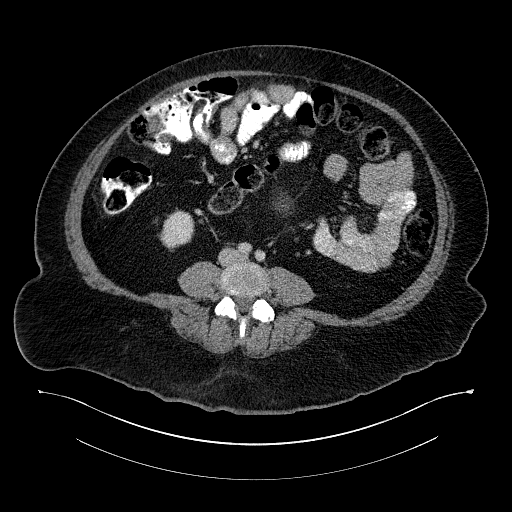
Picture 1: Axial slice of a contrast-enhanced CT, soft-tissue window.
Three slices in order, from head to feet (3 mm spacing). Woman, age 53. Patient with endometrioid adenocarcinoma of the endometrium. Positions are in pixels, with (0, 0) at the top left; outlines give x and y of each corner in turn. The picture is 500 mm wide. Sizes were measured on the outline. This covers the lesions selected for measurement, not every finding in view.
The outer part of the uterus is seen (23 × 18 mm); <outline>280 193 286 193 290 197 290 209 288 213 284 215 278 214 273 203 274 197</outline>.
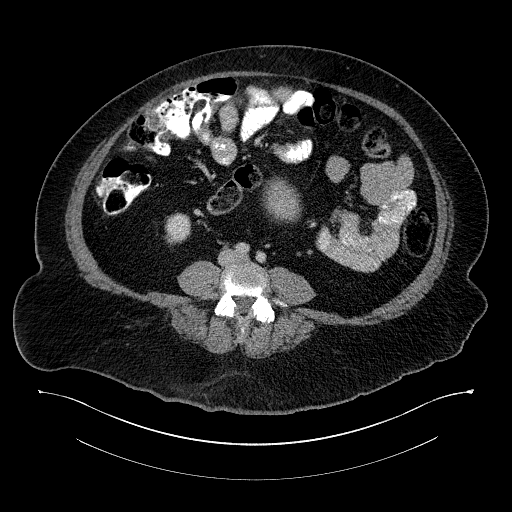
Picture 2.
The picture shows the outer part of the uterus, 47 × 36 mm; <outline>276 177 287 179 298 196 300 216 295 221 285 221 267 214 264 208 265 190 269 181</outline>.
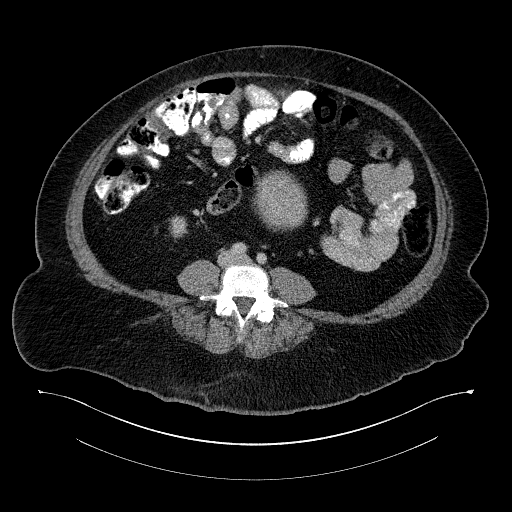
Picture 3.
The outer part of the uterus is seen (61 × 50 mm); <outline>272 171 283 171 293 176 307 201 304 220 291 230 276 230 268 226 257 212 257 189 264 175</outline>.